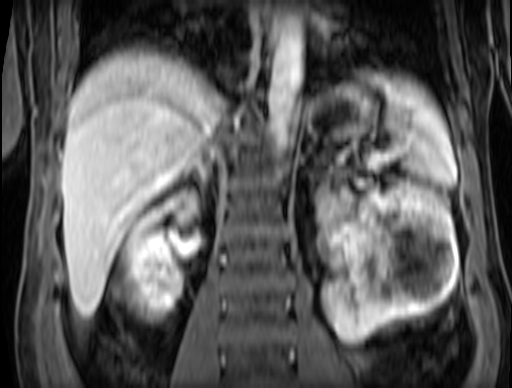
Coronal reformat of a post-contrast fat-suppressed T1-weighted MRI.
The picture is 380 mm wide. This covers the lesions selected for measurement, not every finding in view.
Left renal mass: 9.2 cm in long axis.
Tissue diagnosis of the left renal mass: clear cell RCC.